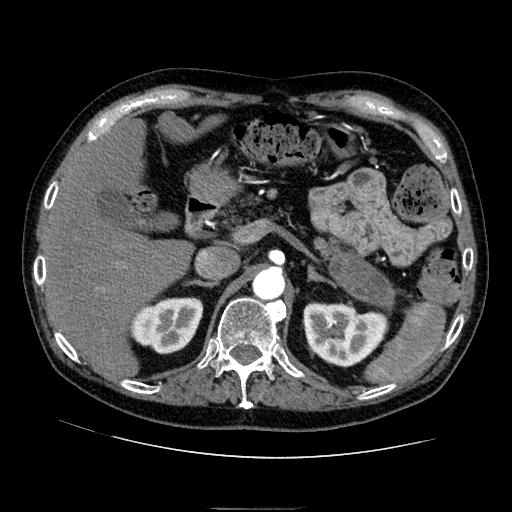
Picture 1: Axial slice of a contrast-enhanced CT (arterial phase), soft-tissue window.
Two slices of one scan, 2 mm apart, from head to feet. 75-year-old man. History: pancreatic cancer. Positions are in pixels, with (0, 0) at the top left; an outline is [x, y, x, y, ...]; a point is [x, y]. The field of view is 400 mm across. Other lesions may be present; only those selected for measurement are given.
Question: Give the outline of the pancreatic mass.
Answer: Outline [334, 249, 352, 250, 384, 273, 395, 295, 391, 311, 362, 302, 338, 286, 328, 264], 65 × 30 mm.
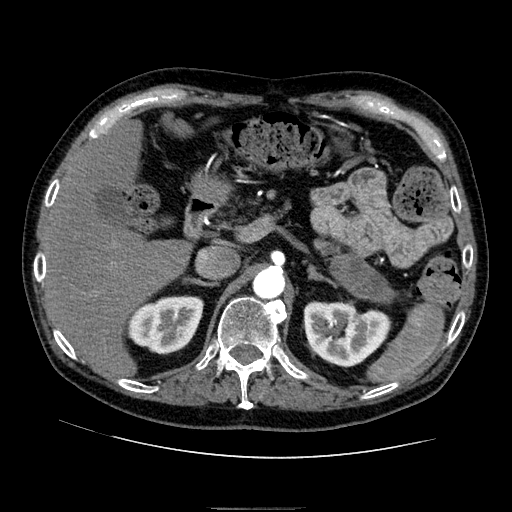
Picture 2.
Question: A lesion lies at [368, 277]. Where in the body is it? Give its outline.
Answer: Pancreatic mass, 60 × 27 mm; outline [343, 253, 357, 254, 392, 287, 396, 294, 394, 302, 386, 305, 371, 302, 344, 290, 332, 275, 330, 264, 333, 257].